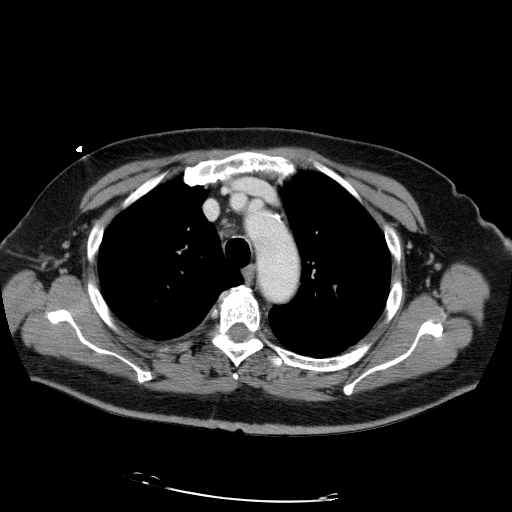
Picture 1: Contrast-enhanced CT, axial slice through the chest, soft-tissue window (W 350, L 50), mean of 3 thin slices.
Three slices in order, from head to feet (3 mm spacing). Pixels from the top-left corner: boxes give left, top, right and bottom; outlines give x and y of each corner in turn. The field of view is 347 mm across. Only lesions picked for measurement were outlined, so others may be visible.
- Outer part of the mediastinal lymph node: 4 mm in short axis; <box>223 230 233 236</box>
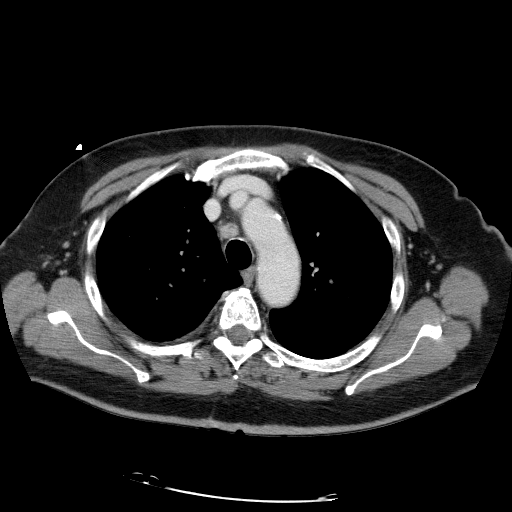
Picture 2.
- Edge of the mediastinal lymph node: 14 × 9 mm; <outline>230 223 236 224 238 230 237 234 233 236 225 237 219 233 219 228 223 225</outline>
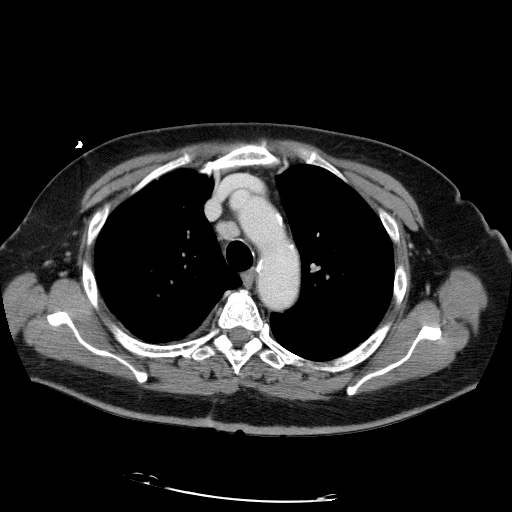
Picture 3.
- Mediastinal lymph node: 18 × 12 mm, mean 115 HU; <outline>221 221 232 221 235 222 240 232 239 235 234 237 225 238 216 232 215 226 217 222</outline>